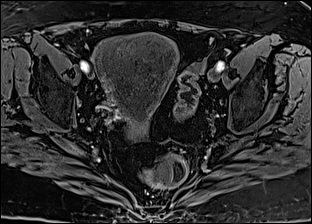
Picture 1: Post-contrast fat-suppressed T1-weighted MRI, axial slice.
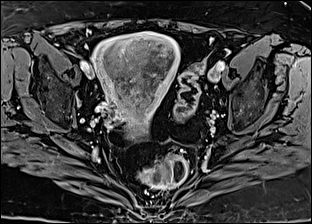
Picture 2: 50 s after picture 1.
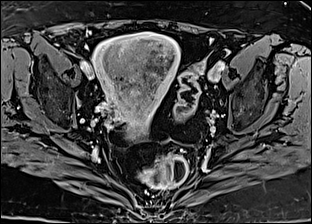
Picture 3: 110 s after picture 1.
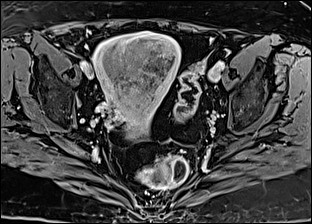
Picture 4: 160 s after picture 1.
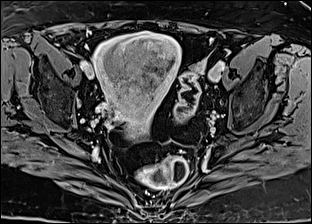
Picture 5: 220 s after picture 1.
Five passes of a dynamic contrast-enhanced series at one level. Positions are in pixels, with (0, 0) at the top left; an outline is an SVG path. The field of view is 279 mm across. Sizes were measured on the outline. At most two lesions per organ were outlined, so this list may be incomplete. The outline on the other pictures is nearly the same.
[{"finding": "tumor-bearing uterus", "details": "101 × 76 mm", "outline": "M150 31L168 35L175 39L181 49L177 70L169 88L155 107L148 137L140 141H130L120 119L106 102L95 71L93 53L100 43L124 34Z"}]
Signal of the tumor-bearing uterus, relative to picture 1: 2.1× on picture 2, 2.3× on picture 3, 2.3× on picture 4 and 2.3× on picture 5.
The tumor in the uterus proved to be endometrial carcinoma, endometrioid type.